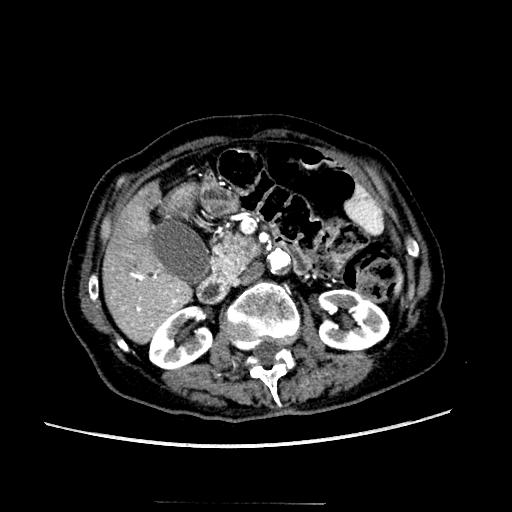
Picture 1: Contrast-enhanced CT, axial slice, soft-tissue window (W 300, L 70).
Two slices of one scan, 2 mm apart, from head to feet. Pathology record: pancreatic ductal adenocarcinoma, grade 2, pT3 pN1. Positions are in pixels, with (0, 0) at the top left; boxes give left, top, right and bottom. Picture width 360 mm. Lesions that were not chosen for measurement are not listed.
- Edge of the mass in the pancreas: 11 × 10 mm; <box>244 243 257 256</box>
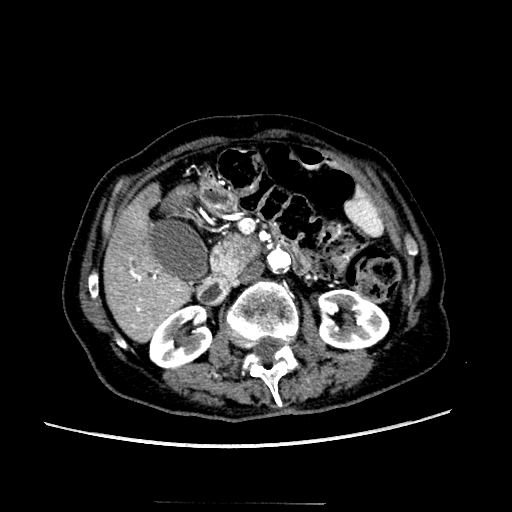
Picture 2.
- Mass in the pancreas: 17 mm in long axis, mean 95 HU; <box>234 239 256 259</box>